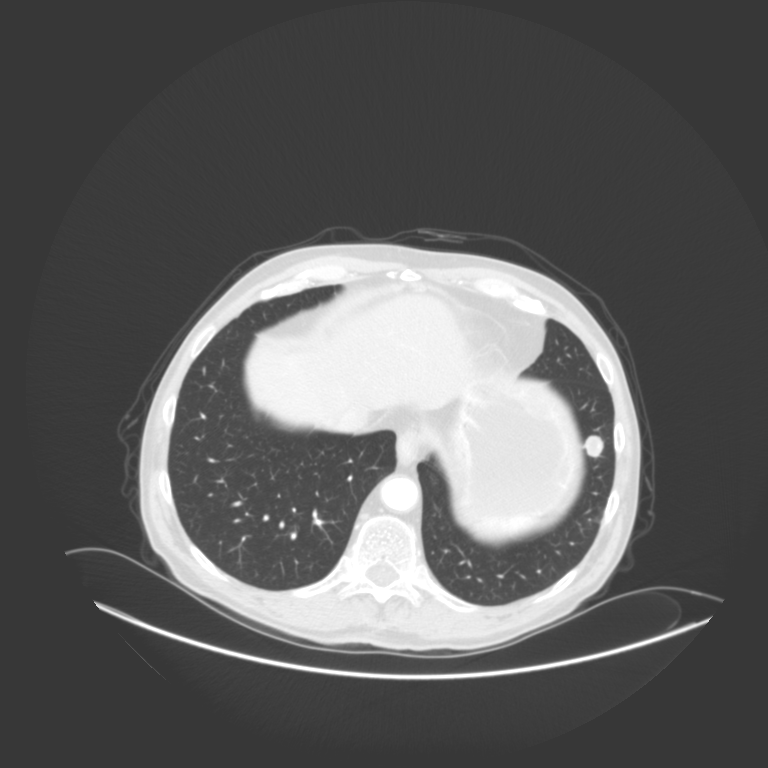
CT, axial slice through the chest, lung window (W 1500, L −600), mean of 3 thin slices.
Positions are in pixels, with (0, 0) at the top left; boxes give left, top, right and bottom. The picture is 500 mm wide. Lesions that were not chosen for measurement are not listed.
- Lesion in the left lung: 15 mm in long axis; <box>585 435 603 456</box>